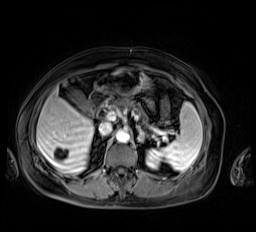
Picture 1: Axial slice of a post-contrast fat-suppressed T1-weighted MRI.
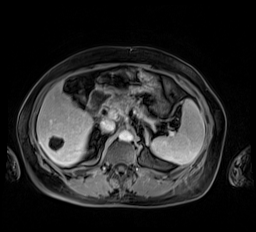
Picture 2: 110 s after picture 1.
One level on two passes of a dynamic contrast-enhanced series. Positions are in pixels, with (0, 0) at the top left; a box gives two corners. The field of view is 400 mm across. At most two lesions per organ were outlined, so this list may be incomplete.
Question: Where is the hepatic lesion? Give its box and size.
Answer: Box x1=49 y1=136 x2=64 y2=150, 26 mm in long axis.